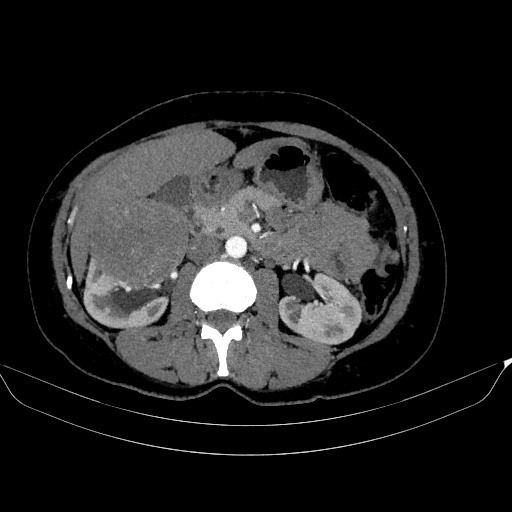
Picture 1: Contrast-enhanced CT (arterial phase), axial slice, soft-tissue window (W 300, L 70).
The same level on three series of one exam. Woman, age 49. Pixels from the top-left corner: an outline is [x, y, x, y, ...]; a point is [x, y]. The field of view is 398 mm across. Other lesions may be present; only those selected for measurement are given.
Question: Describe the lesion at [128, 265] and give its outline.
Answer: Mass in the right kidney, 77 × 70 mm, about 50 HU; outline [130, 198, 146, 198, 173, 208, 183, 217, 187, 230, 186, 248, 178, 265, 163, 281, 147, 286, 135, 287, 109, 277, 99, 267, 91, 249, 91, 233, 97, 218, 115, 203].
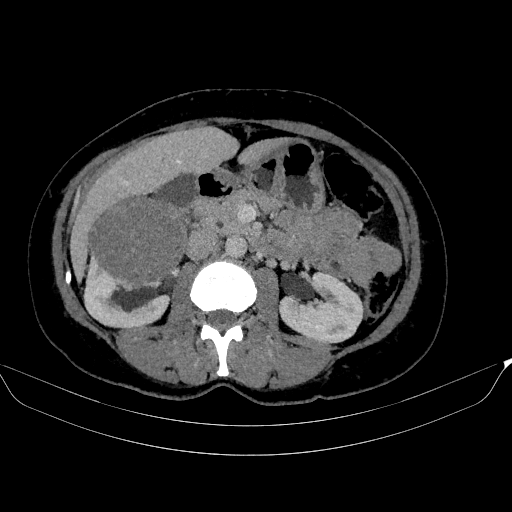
Picture 2: Axial slice of a contrast-enhanced CT (venous phase), soft-tissue window (W 300, L 70).
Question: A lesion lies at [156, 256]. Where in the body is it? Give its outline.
Answer: Mass in the right kidney, 77 mm in long axis, mean 50 HU; outline [132, 196, 153, 198, 173, 205, 180, 212, 186, 231, 184, 250, 176, 267, 160, 279, 137, 284, 105, 273, 93, 257, 89, 236, 93, 221, 100, 211, 113, 202].
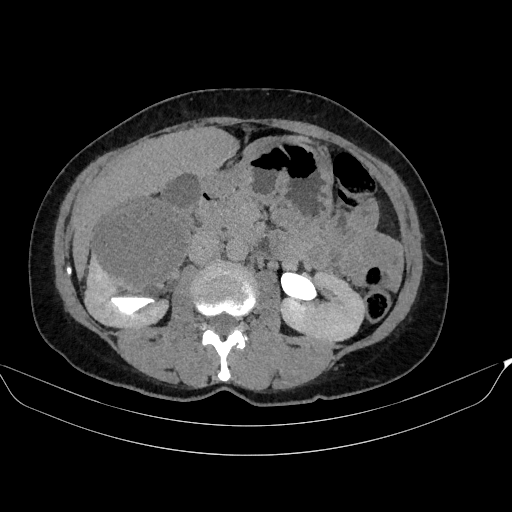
Picture 3: Contrast-enhanced CT (delayed phase), axial slice, soft-tissue window (W 350, L 50).
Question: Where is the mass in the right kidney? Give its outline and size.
Answer: Outline [135, 196, 149, 197, 176, 208, 185, 218, 189, 229, 187, 251, 174, 272, 159, 284, 140, 289, 124, 286, 108, 277, 96, 261, 90, 241, 93, 225, 99, 214, 114, 202], 78 × 73 mm, mean 40 HU.
The mass in the right kidney measures 50 HU on picture 1 (arterial phase), 50 HU on picture 2 (venous phase) and 40 HU on picture 3 (delayed phase).
The mass in the right kidney proved to be clear cell renal cell carcinoma.